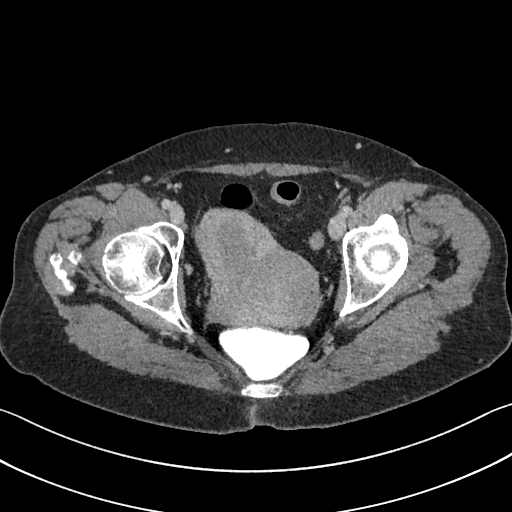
TECHNIQUE: Axial slice of a venous-phase CT, soft-tissue window.
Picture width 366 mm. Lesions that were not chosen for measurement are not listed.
FINDINGS: The picture shows the uterus with the tumor inside it, 10.8 × 6.1 cm.
IMPRESSION: The tumor in the uterus proved to be endometrial carcinoma, endometrioid type.